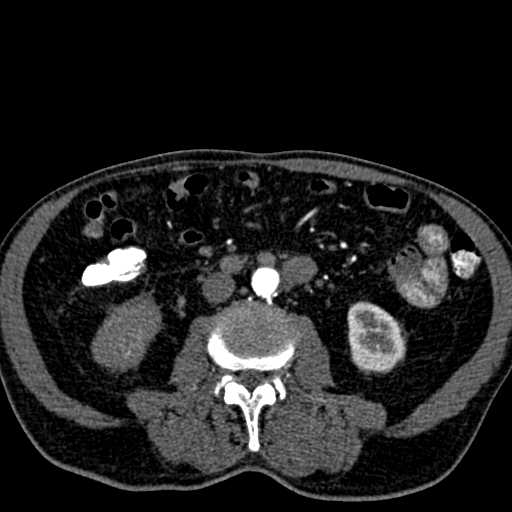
Picture 1: Axial slice of a contrast-enhanced CT (arterial phase), soft-tissue window (W 450, L 110).
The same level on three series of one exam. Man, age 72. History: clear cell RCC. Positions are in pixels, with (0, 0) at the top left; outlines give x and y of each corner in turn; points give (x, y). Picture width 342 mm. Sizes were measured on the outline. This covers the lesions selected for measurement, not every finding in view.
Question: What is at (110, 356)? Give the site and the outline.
Answer: Outlined region in the right kidney, 58 mm in long axis, averaging 65 HU; <outline>141 293 151 293 160 313 160 327 137 362 128 368 117 369 94 360 91 346 108 313</outline>.
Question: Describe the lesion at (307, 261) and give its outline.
Answer: Para-aortic lymph node, 19 mm in short axis, averaging 60 HU; <outline>297 256 308 256 312 257 316 263 317 269 315 275 311 280 303 283 292 284 283 278 282 267 285 261</outline>.
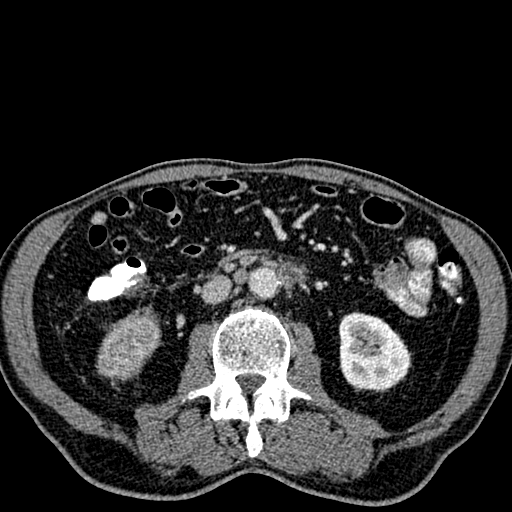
Picture 2: Venous-phase CT, axial slice, soft-tissue window (W 360, L 60).
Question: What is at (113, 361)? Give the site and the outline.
Answer: Outlined region in the right kidney, 54 mm in long axis, averaging 95 HU; <outline>144 308 150 310 159 326 157 347 131 376 120 378 101 374 96 361 107 331 119 320 136 310</outline>.
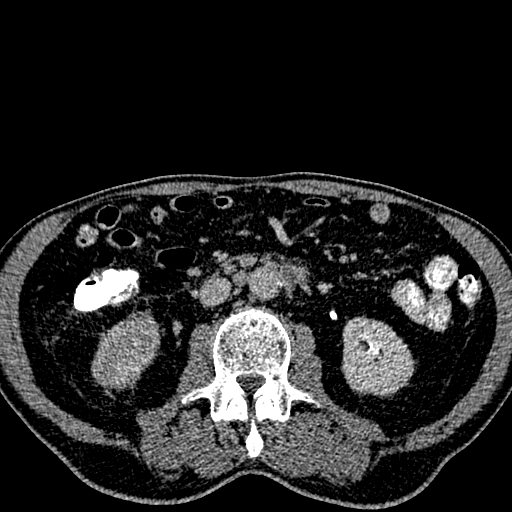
Picture 3: Delayed-phase CT, axial slice, soft-tissue window (W 300, L 70).
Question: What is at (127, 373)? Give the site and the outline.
Answer: Outlined region in the right kidney, 60 × 36 mm, averaging 80 HU; <outline>140 311 150 312 157 325 158 349 138 380 119 388 104 387 96 383 91 375 91 362 101 339 127 316</outline>.
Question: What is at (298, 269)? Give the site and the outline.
Answer: Outer part of the para-aortic lymph node, 8 mm in short axis; <outline>297 265 303 266 307 271 307 276 296 277 292 271 293 267</outline>.
Mean attenuation of the outlined region in the right kidney: 65 HU on picture 1 (arterial phase), 95 HU on picture 2 (venous phase) and 80 HU on picture 3 (delayed phase).